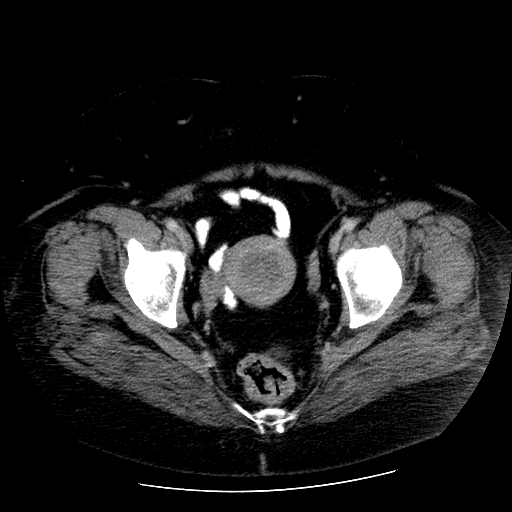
Picture 1: Contrast-enhanced CT, axial slice, soft-tissue window.
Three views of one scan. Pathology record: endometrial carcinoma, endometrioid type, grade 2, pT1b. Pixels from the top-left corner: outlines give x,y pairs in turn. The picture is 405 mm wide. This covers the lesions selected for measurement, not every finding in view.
The picture shows a uterine tumor, 4.0 × 3.9 cm; outline (252,246,269,246,282,254,285,259,286,271,283,280,275,289,258,293,247,289,241,284,237,273,237,264,240,254,247,248).
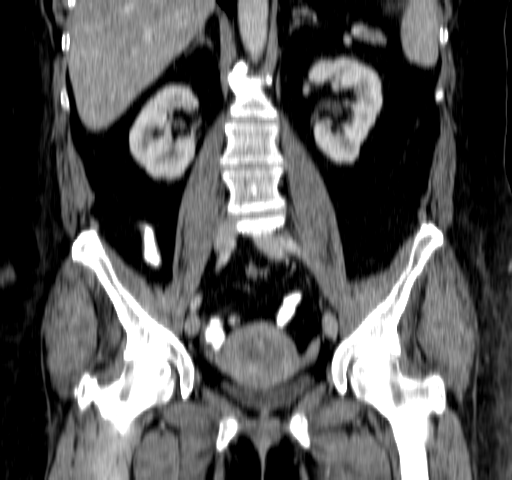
Picture 2: Contrast-enhanced CT, coronal reformat, soft-tissue window.
Uterine tumor: 4.3 × 3.2 cm; outline (253,332,266,332,274,335,286,348,285,365,272,372,257,371,252,366,244,365,237,350,237,341).
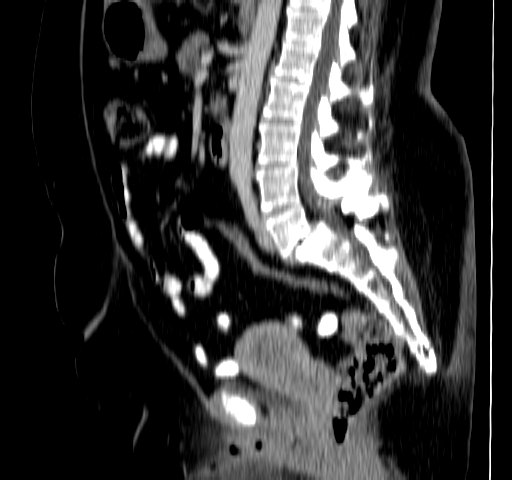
Picture 3: Sagittal reformat of a contrast-enhanced CT, soft-tissue window.
A uterine tumor is seen (7.1 × 3.2 cm); outline (265,332,284,335,293,348,296,359,303,363,307,371,319,378,323,386,322,393,299,394,291,387,287,376,256,368,247,353,247,344,257,335).
In three dimensions the uterine tumor is 4.1 × 3.9 × 5.0 cm (long axis, short axis, height), with a volume near 35 mL.